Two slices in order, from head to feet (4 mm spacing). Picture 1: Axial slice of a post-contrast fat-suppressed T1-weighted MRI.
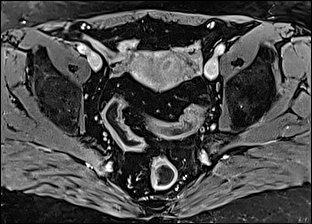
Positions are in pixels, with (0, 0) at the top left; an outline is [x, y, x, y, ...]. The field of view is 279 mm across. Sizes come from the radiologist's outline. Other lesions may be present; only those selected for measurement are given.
FINDINGS: The picture shows the uterus (wall and tumor together), 5.5 cm in long axis; outline [132, 50, 169, 51, 179, 54, 186, 62, 186, 74, 176, 85, 157, 92, 129, 74, 127, 65, 129, 53].
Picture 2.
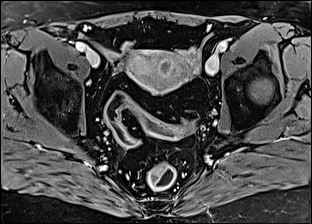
FINDINGS: The picture shows the uterus (wall and tumor together), 6.5 × 4.1 cm; outline [128, 49, 161, 50, 181, 57, 187, 63, 190, 72, 187, 81, 175, 89, 154, 95, 135, 83, 119, 68, 119, 63].
IMPRESSION: Tissue diagnosis of the tumor in the uterus: endometrioid endometrial carcinoma.